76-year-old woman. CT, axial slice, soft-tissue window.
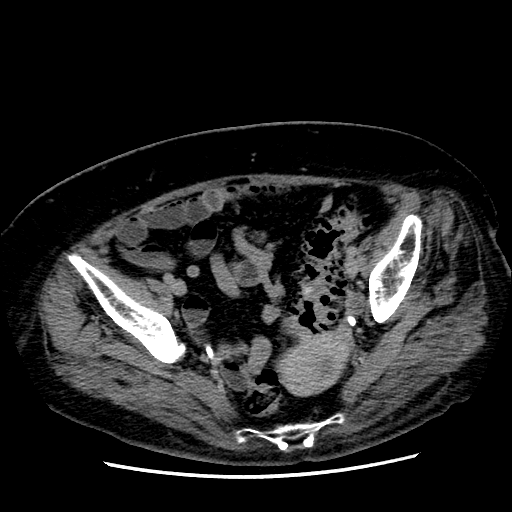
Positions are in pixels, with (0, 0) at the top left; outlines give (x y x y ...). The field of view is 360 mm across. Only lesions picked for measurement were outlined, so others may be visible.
FINDINGS: The picture shows a tumor in the uterus, 21 × 20 mm; outline (321 352 329 352 334 354 339 362 338 373 329 380 323 380 315 377 312 371 312 359 314 355).
IMPRESSION: The tumor in the uterus proved to be endometrioid adenocarcinoma of the endometrium.